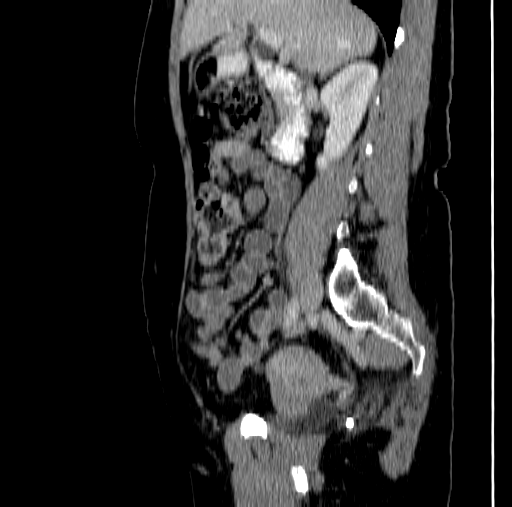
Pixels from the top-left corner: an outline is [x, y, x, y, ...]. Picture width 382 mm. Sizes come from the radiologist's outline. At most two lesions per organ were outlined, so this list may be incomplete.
The uterus (wall and tumor together) is seen (6.9 × 5.7 cm, about 70 HU); outline [284, 346, 307, 346, 319, 354, 338, 381, 343, 384, 337, 389, 330, 389, 314, 399, 308, 413, 294, 421, 283, 421, 272, 405, 271, 388, 265, 375, 254, 373, 253, 367, 258, 362, 267, 360].
Pathology of the tumor in the uterus: endometrial carcinoma, endometrioid type.
Sagittal reformat of a contrast-enhanced CT, soft-tissue window (W 300, L 70).